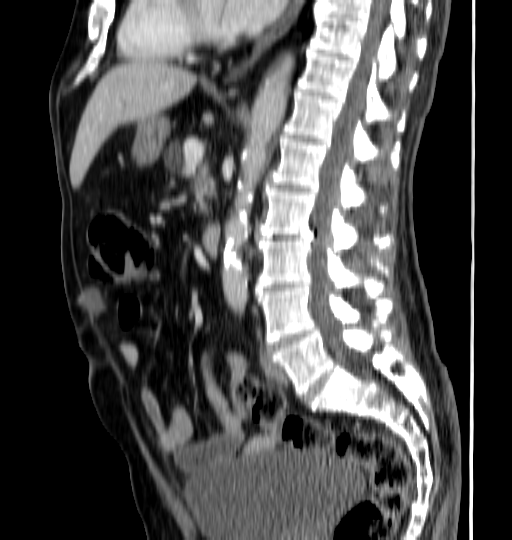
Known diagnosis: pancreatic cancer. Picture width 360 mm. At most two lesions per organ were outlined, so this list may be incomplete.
FINDINGS: The picture shows a pancreatic mass, 20 mm in long axis.
Contrast-enhanced CT, sagittal reformat, soft-tissue window.